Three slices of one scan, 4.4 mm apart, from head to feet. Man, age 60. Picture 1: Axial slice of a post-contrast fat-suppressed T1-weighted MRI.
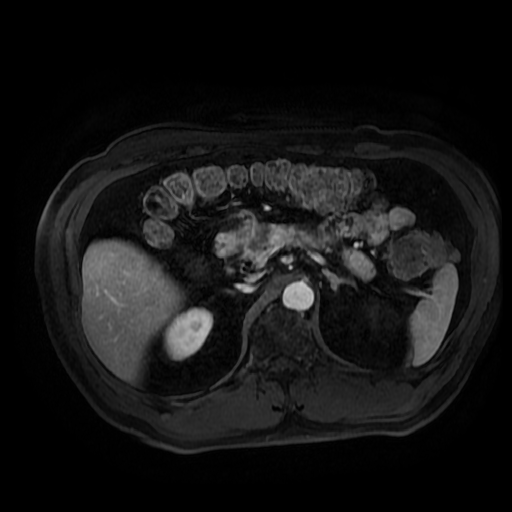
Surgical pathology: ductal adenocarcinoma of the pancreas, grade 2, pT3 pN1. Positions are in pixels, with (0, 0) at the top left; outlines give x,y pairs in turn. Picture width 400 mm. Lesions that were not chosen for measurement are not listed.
FINDINGS: A pancreatic head mass is seen (2.6 × 1.9 cm); outline (260,224,268,224,270,225,274,229,275,233,275,236,272,244,267,248,262,250,254,251,248,249,246,245,246,240,247,235,256,225).
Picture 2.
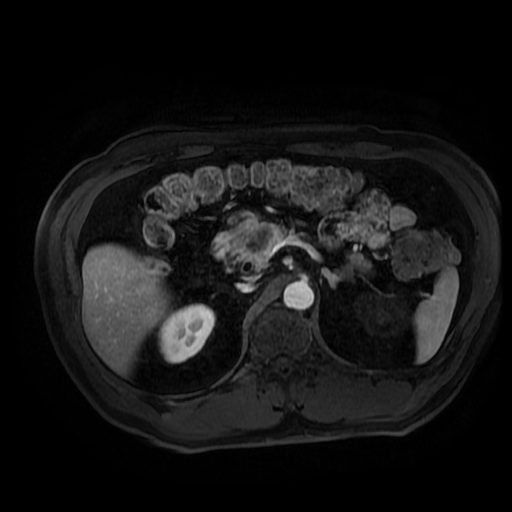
FINDINGS: The picture shows a pancreatic head mass, 3.5 × 2.6 cm; outline (257,221,264,222,273,227,274,238,271,245,263,253,257,255,245,255,237,252,234,248,233,241,235,235,252,222).
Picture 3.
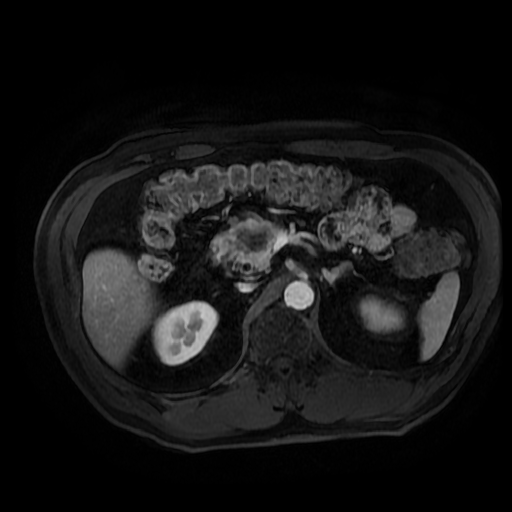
FINDINGS: A pancreatic head mass is seen (3.6 × 2.9 cm); outline (250,219,267,221,273,228,273,239,265,252,259,255,248,256,233,249,231,244,231,236,237,227).